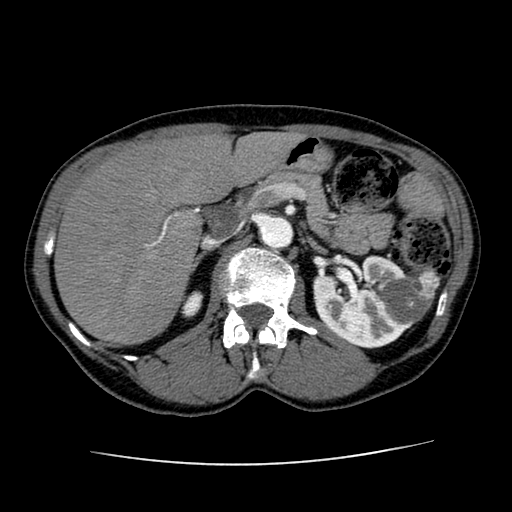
Picture 1: Axial slice of a contrast-enhanced CT, soft-tissue window (W 400, L 90).
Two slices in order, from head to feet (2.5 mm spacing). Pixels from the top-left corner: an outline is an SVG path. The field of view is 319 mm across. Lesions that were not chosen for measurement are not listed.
FINDINGS: A mass in the left kidney is seen (41 × 30 mm, mean 65 HU); outline M427 269L435 271L439 282L425 313L407 323L392 320L382 302L383 285L390 280L412 277Z.
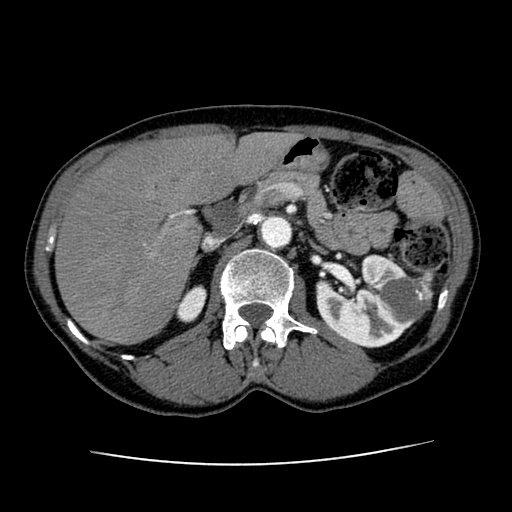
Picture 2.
FINDINGS: Mass in the left kidney: 38 × 30 mm, about 60 HU; outline M428 272L432 274V294L430 308L417 318L407 322H399L392 319L380 298V292L384 284L403 276L417 278Z.
IMPRESSION: Pathology of the mass in the left kidney: renal cell carcinoma of the clear cell type.